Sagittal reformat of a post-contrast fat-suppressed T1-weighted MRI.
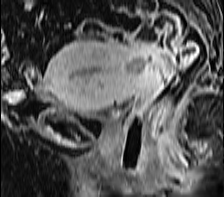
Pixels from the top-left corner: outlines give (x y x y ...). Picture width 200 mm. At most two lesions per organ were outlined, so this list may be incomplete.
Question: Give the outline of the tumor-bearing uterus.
Answer: Outline (79 38 97 38 108 45 161 47 170 56 172 68 170 80 145 109 132 109 137 106 131 97 100 111 66 109 50 88 49 75 58 51 64 45), 11.1 × 6.8 cm.